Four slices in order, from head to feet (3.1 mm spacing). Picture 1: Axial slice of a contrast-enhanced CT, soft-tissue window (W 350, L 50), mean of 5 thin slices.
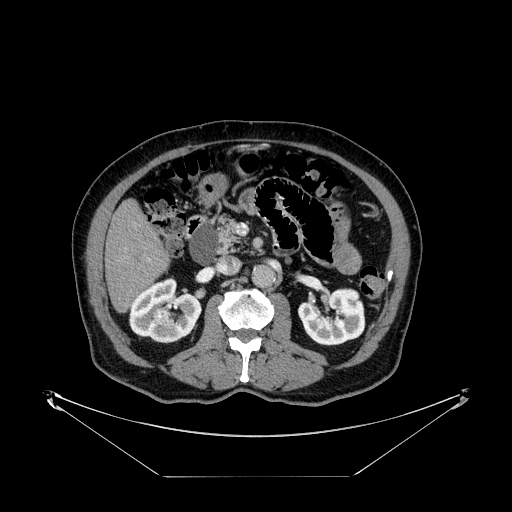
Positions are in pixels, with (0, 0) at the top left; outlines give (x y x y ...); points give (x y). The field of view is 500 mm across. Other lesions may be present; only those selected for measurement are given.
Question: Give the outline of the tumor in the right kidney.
Answer: Outline (164 309 181 328 181 334 178 339 165 342 150 337 149 326 156 311), 35 mm in long axis.
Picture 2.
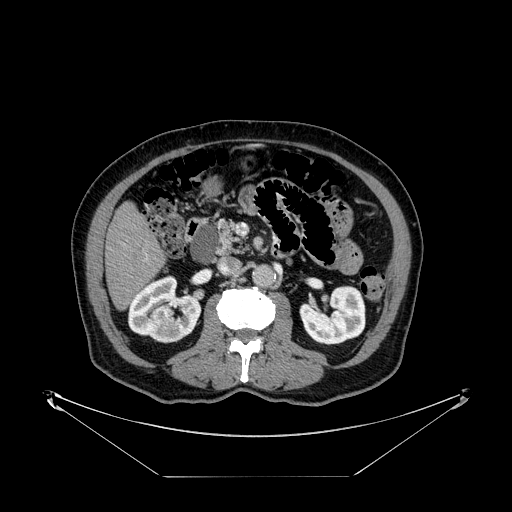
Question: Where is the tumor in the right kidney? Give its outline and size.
Answer: Outline (163 305 168 306 172 310 173 313 173 318 182 326 182 335 180 338 174 341 157 340 152 338 148 331 148 322 152 311 158 307), 38 × 31 mm.
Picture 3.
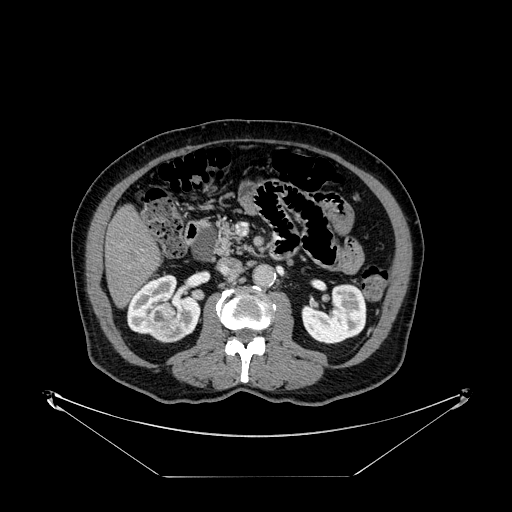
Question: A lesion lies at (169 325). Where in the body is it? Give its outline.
Answer: Tumor in the right kidney, 40 × 33 mm; outline (163 303 168 303 185 327 184 336 174 341 162 341 152 335 149 316 154 307).
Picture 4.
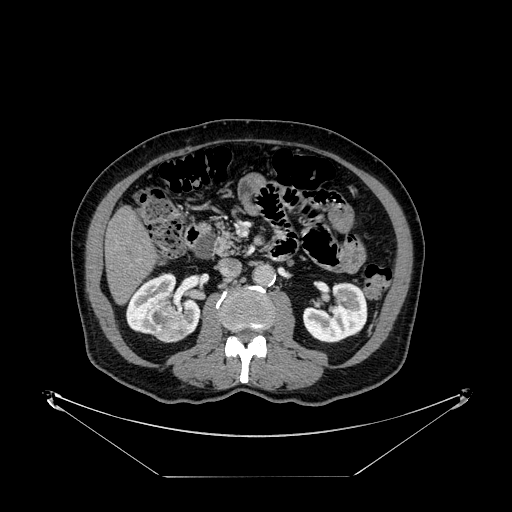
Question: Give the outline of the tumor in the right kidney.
Answer: Outline (168 301 176 311 182 314 188 330 184 338 170 342 156 337 155 326 149 318 149 312 154 305 160 302), 43 mm in long axis.
Tissue diagnosis of the tumor in the right kidney: renal cell carcinoma of the clear cell type.